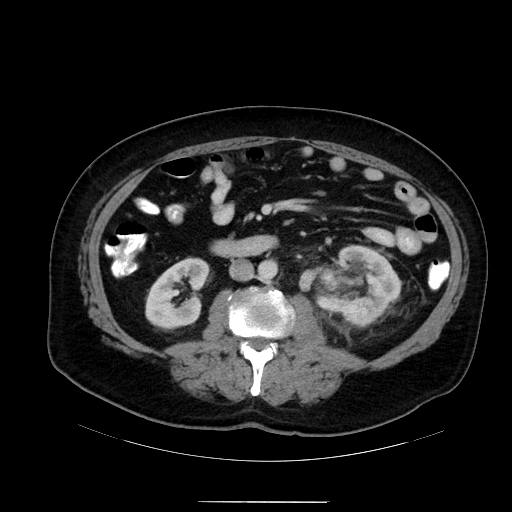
Picture 1: Contrast-enhanced CT, axial slice, soft-tissue window.
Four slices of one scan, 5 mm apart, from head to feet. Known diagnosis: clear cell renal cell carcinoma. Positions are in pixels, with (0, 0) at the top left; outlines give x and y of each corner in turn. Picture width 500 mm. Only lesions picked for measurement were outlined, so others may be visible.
FINDINGS:
1. The picture shows the outer part of the venous tumor thrombus, 3.0 × 1.2 cm; <outline>316 266 321 267 312 281 309 289 306 291 301 291 299 283 305 269</outline>.
2. The picture shows the edge of the mass in the left kidney, 7.0 × 3.5 cm; <outline>325 268 332 270 343 294 353 299 370 297 380 302 381 310 373 322 365 326 357 326 341 315 317 304 315 292</outline>.
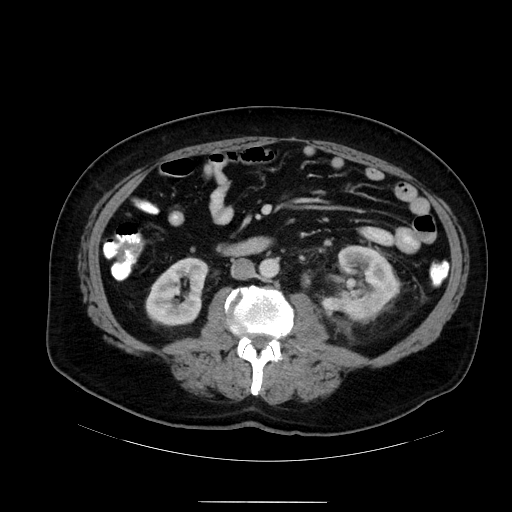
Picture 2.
FINDINGS:
1. The outer part of the venous tumor thrombus is seen (1.6 cm in long axis); <outline>303 272 307 272 309 283 304 288 301 286 301 275</outline>.
2. The edge of the mass in the left kidney is seen (4.9 × 2.1 cm); <outline>329 297 350 298 367 302 370 305 371 312 369 318 365 320 357 321 351 320 345 313 339 310 326 310 323 307 322 302 324 298</outline>.
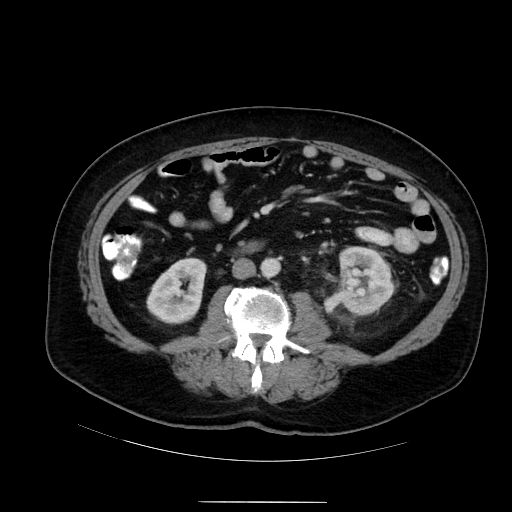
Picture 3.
FINDINGS: The picture shows the outer part of the mass in the left kidney, 2.0 × 1.3 cm; <outline>338 294 340 298 339 301 331 310 327 311 324 305 325 299 331 295</outline>.
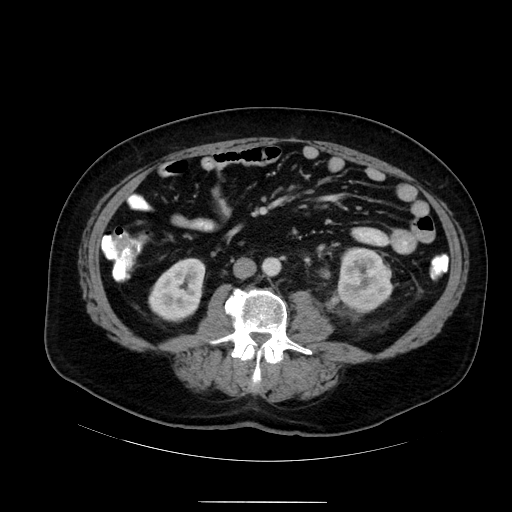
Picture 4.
FINDINGS: The picture shows the edge of the mass in the left kidney, 1.6 × 0.9 cm; <outline>334 295 337 295 338 298 337 304 332 308 328 309 326 307 326 304 328 299</outline>.